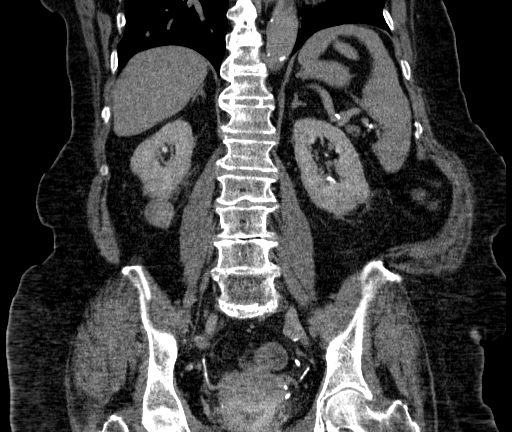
Delayed-phase CT, coronal reformat, soft-tissue window.
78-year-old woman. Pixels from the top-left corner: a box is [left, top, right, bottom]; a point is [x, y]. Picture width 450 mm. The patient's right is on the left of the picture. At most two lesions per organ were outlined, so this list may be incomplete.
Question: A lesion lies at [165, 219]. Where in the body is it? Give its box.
Answer: Right renal mass, 29 × 26 mm; box [144, 197, 174, 227].
The right renal mass proved to be clear cell RCC.